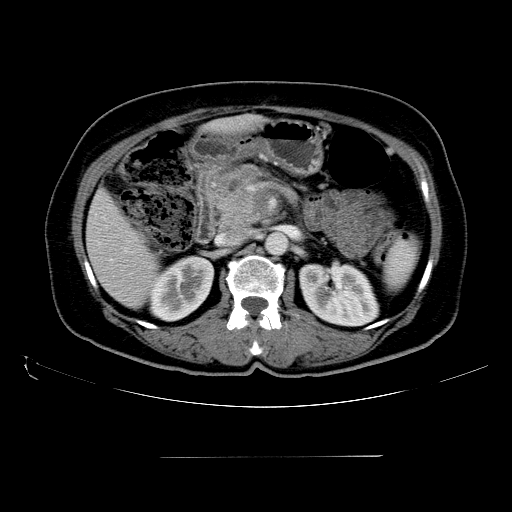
Axial slice of a contrast-enhanced CT, soft-tissue window, mean of 3 thin slices.
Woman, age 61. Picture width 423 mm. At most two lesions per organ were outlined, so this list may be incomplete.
Selected for measurement: Mass in the head of the pancreas: 69 × 58 mm.
The mass in the head of the pancreas proved to be ductal adenocarcinoma of the pancreas.